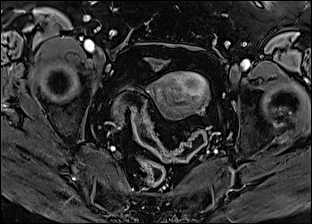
Picture 1: Oblique axial slice of a post-contrast fat-suppressed T1-weighted MRI.
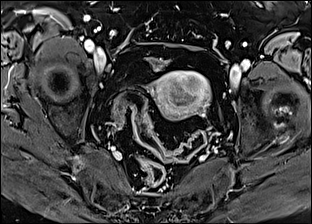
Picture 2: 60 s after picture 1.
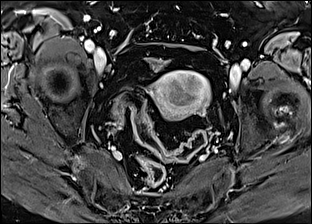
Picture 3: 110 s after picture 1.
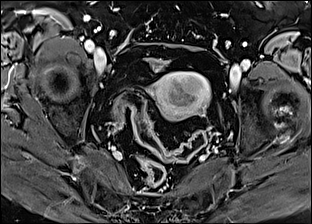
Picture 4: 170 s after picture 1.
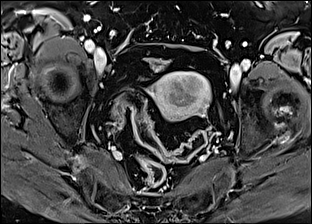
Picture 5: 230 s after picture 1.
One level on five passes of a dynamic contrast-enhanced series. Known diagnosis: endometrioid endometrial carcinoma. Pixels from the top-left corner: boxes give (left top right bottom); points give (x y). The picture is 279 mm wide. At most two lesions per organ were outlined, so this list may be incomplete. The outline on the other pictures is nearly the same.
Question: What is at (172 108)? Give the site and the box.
Answer: Uterus (wall and tumor together); box (155 71 211 120).